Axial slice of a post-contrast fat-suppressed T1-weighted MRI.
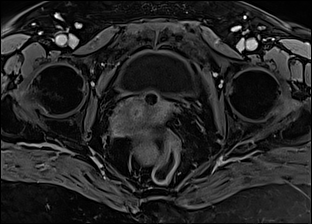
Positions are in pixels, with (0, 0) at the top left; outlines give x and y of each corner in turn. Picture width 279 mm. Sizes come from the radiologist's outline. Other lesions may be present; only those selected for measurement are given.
- Uterus: 63 mm in long axis; <outline>130 98 141 98 151 106 166 101 171 106 171 114 162 125 156 140 157 159 151 165 143 165 137 161 130 138 115 136 111 130 116 108</outline>